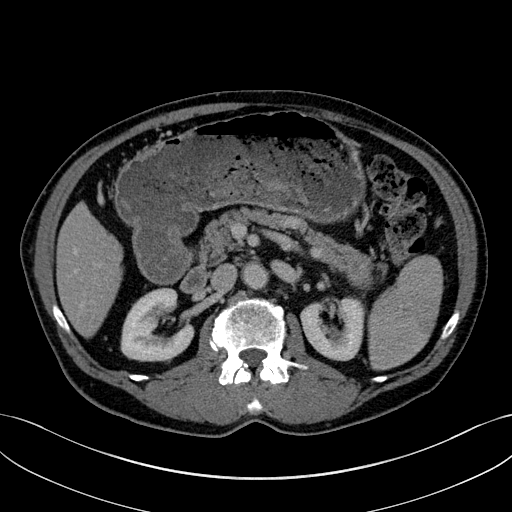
Picture 1: Contrast-enhanced CT (venous phase), axial slice, soft-tissue window.
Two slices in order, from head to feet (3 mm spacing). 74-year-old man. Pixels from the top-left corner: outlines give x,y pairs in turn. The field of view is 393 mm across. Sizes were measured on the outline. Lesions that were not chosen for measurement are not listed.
- Outer part of the tumor in the tail of the pancreas: 3.5 cm in long axis; outline (348,247,369,256,373,265,370,274,371,283,366,289,356,287,349,280,344,257,344,250)
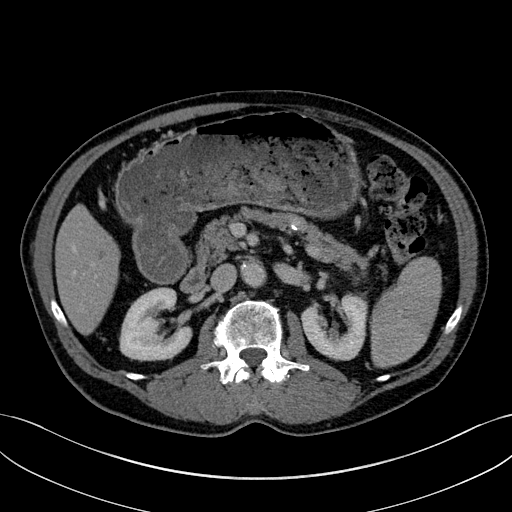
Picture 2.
- Outer part of the tumor in the tail of the pancreas: 1.9 × 1.0 cm; outline (361,256,366,256,369,259,367,277,366,279,363,270,357,265,357,259)